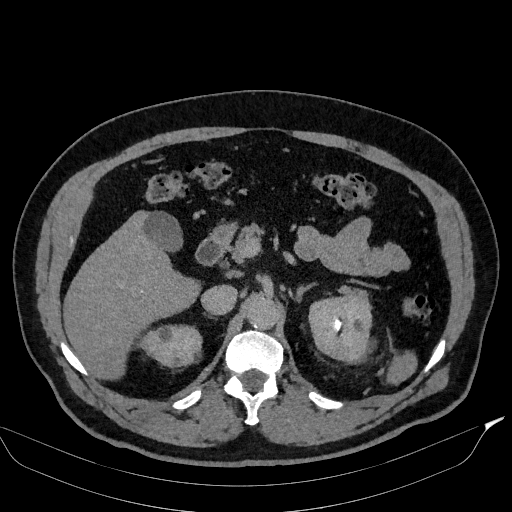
Picture 1: Delayed-phase CT, axial slice, soft-tissue window.
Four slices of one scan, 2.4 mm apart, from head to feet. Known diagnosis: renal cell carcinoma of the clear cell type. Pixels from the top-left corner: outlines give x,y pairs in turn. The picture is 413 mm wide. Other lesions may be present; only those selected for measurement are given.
The picture shows the outer part of the left renal mass, 14 × 7 mm; outline (371,337,374,337,376,339,376,344,373,351,368,353,367,342).
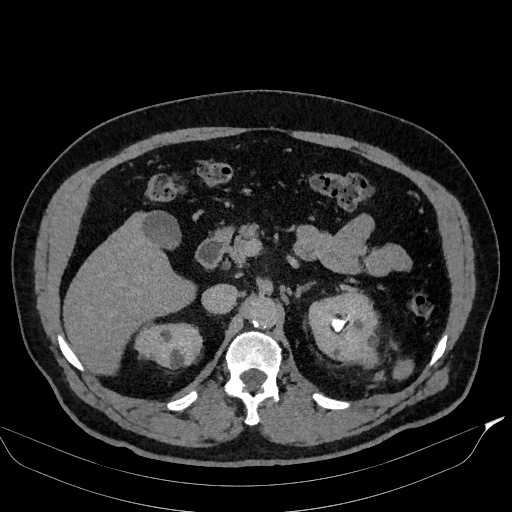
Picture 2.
The picture shows the edge of the left renal mass, 30 × 17 mm; outline (370,332,372,332,377,334,378,338,378,345,376,347,376,351,379,357,379,362,378,366,374,368,367,368,359,363,359,357,364,340).
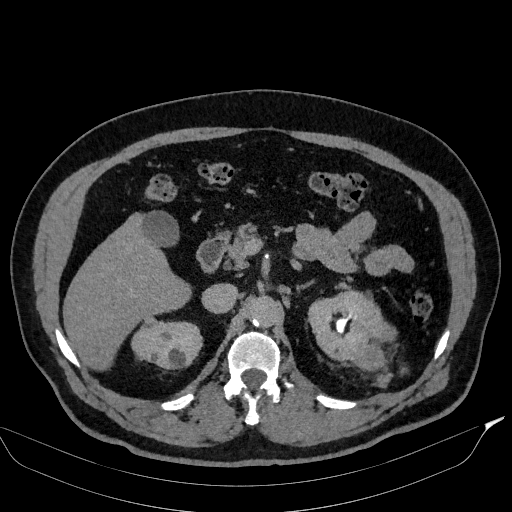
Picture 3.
The picture shows the outer part of the left renal mass, 44 × 29 mm; outline (377,320,385,321,396,332,393,342,385,343,381,346,386,359,385,367,375,371,362,369,357,366,354,358,359,336,367,323).
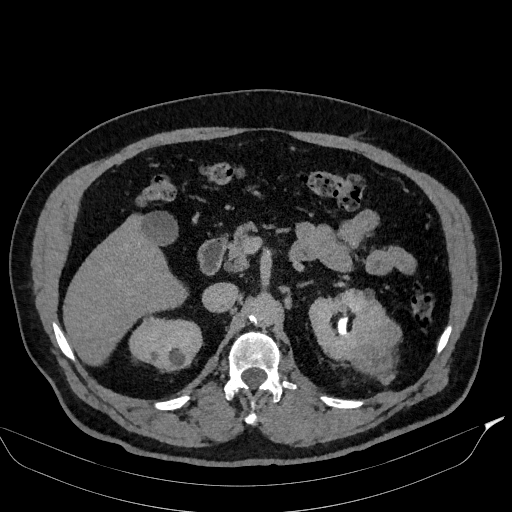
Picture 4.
The picture shows a left renal mass, 53 × 40 mm; outline (373,311,385,313,401,331,400,339,392,351,394,364,392,370,381,376,359,372,352,368,349,359,356,327,360,318).